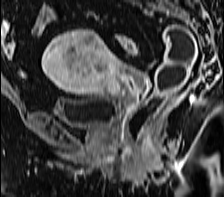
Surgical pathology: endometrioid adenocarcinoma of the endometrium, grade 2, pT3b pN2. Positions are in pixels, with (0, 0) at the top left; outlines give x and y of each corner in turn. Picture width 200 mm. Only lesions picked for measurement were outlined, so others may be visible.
- Uterus with the tumor inside it: 76 mm in long axis; <outline>70 29 93 29 119 59 119 90 82 95 58 88 43 71 42 58 49 43 55 36</outline>
Post-contrast fat-suppressed T1-weighted MRI, sagittal reformat.